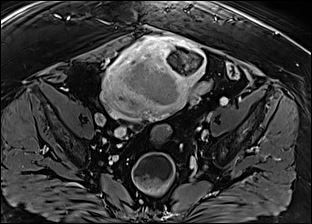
Picture 1: Post-contrast fat-suppressed T1-weighted MRI, axial slice.
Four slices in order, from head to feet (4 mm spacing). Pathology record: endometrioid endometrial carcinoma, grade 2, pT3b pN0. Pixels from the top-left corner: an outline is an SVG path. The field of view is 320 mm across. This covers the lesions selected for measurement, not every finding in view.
FINDINGS: Tumor-bearing uterus: 118 mm in long axis; outline M152 33L170 35L197 47L205 57L204 71L191 89L184 106L171 115L149 123L136 132L111 117L100 102L101 83L106 68L140 37Z.
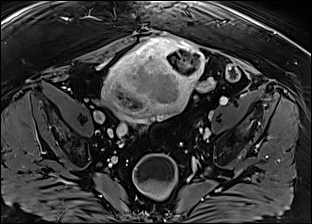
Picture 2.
FINDINGS: Tumor-bearing uterus: 114 × 84 mm; outline M155 35L169 36L192 45L202 53L204 66L185 106L179 113L138 130L114 114L101 98L102 83L108 71L145 38Z.
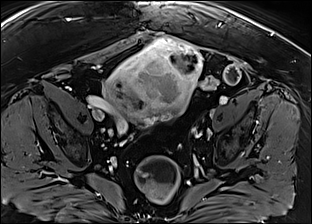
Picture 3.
FINDINGS: The tumor-bearing uterus is seen (108 mm in long axis); outline M169 37L195 48L202 58L201 71L181 114L148 127H140L120 114L105 97L103 85L111 71L153 39Z.
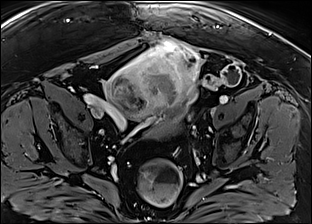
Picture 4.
FINDINGS: The picture shows the tumor-bearing uterus, 107 × 91 mm; outline M172 39L200 56L198 96L189 106L182 127L176 135L163 139L144 138L142 134L156 122L157 115L151 114L138 121L127 119L107 101L104 87L110 76L126 63L160 41Z.